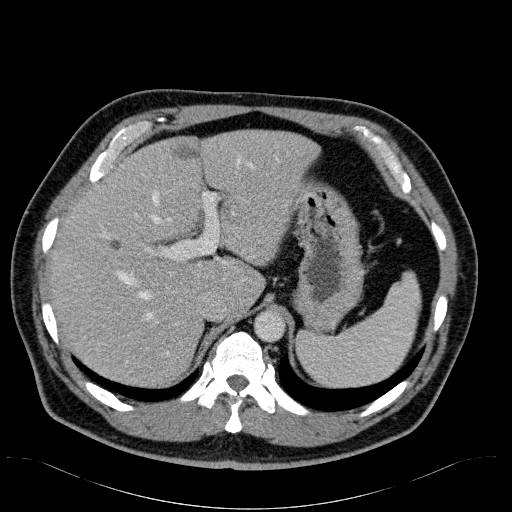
Contrast-enhanced CT, axial slice, soft-tissue window.
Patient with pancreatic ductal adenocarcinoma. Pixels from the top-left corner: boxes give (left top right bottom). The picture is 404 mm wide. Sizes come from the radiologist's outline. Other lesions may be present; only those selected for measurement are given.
| Finding | Details | Position |
|---|---|---|
| Hepatic lesion (no. 1) | 1.1 cm in long axis | box (109 239 121 249) |
| Hepatic lesion (no. 2) | 2.7 × 1.7 cm | box (170 139 202 160) |